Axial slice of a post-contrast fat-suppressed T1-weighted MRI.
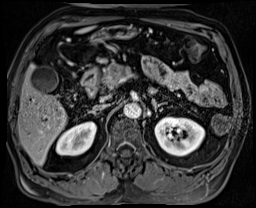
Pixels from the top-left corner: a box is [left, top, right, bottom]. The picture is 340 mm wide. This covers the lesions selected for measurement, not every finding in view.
Selected for measurement: The picture shows a mass in the head of the pancreas, 25 × 21 mm; box [109, 65, 125, 80].
The mass in the head of the pancreas proved to be ductal adenocarcinoma of the pancreas.